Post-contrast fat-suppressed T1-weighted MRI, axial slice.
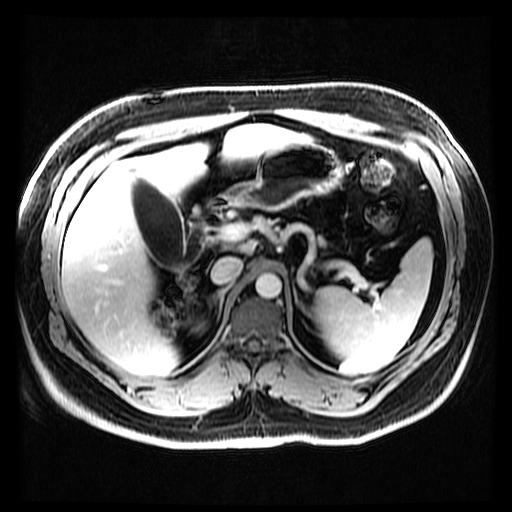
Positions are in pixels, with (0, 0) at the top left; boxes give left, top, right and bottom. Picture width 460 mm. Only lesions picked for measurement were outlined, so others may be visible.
FINDINGS: A retroperitoneal lymph node is seen (12 mm in short axis); <box>220 239 256 254</box>.